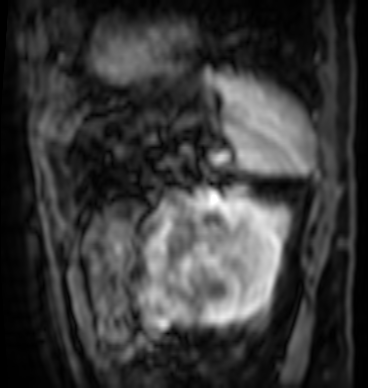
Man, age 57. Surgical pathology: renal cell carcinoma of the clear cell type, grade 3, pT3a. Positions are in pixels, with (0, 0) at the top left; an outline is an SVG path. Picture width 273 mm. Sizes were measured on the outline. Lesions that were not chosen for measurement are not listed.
- Mass in the left kidney: 10.2 × 7.7 cm; outline M169 190H213L220 200L248 211L240 220L252 228L238 243L247 256L239 293L199 322H175L151 293L142 257L152 237L160 199Z
Post-contrast fat-suppressed T1-weighted MRI, sagittal reformat.